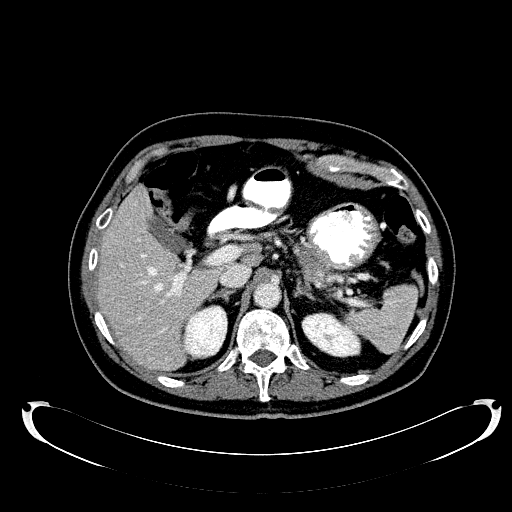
Axial slice of a CT, soft-tissue window (W 300, L 70).
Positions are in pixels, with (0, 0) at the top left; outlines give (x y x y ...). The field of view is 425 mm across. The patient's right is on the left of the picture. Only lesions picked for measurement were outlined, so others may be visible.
The picture shows a tumor in the pancreas, 3.5 cm in long axis, averaging 80 HU; outline (304 245 307 246 317 254 320 260 328 265 329 271 327 276 315 280 308 280 304 278 296 251 298 246).
Tissue diagnosis of the tumor in the pancreas: pancreatic ductal adenocarcinoma.